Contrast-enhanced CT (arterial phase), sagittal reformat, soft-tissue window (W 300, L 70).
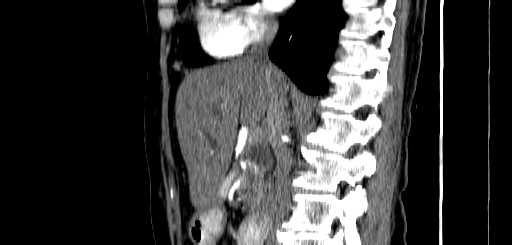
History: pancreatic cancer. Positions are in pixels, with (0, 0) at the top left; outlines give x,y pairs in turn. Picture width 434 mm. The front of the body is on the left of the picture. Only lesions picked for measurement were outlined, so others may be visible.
FINDINGS: The picture shows a pancreatic mass, 38 × 31 mm, mean 60 HU; outline (250,162,254,162,264,168,262,176,270,184,269,196,258,206,246,205,235,190,245,176,249,169,246,166).